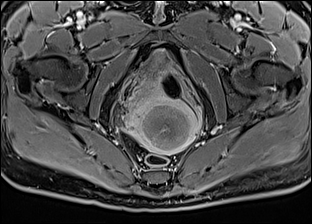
Picture 1: Oblique axial slice of a post-contrast fat-suppressed T1-weighted MRI.
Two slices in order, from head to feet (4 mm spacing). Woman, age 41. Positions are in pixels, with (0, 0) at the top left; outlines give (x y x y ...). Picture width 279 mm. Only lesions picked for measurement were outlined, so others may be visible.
The picture shows the uterus (wall and tumor together), 58 mm in long axis; outline (156 100 172 100 190 108 196 118 197 129 187 147 173 154 162 154 145 146 134 128 135 116 142 106).
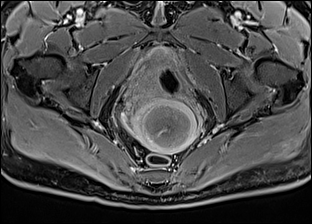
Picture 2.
Uterus (wall and tumor together): 58 × 49 mm; outline (159 99 174 100 187 105 195 119 196 128 186 148 172 153 149 149 138 139 133 127 134 114 140 107).
The tumor in the uterus proved to be endometrioid endometrial carcinoma.